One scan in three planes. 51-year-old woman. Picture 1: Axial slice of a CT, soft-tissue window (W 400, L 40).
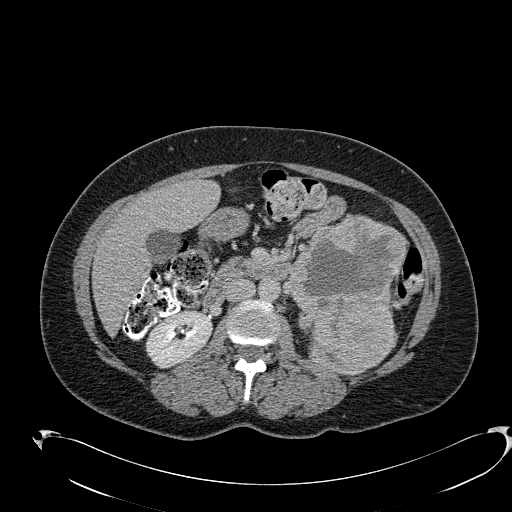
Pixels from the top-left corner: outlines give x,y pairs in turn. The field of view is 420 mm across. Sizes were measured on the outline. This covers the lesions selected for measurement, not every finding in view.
- Left renal mass: 129 × 92 mm, mean 65 HU; outline (354,214,393,227,404,236,406,245,403,262,390,285,390,313,395,343,380,363,361,370,346,367,316,343,311,318,294,301,289,285,289,273,293,263,307,248,316,230)
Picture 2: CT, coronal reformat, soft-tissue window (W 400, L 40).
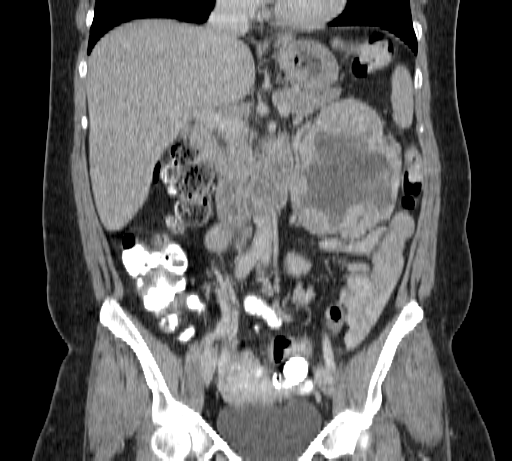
- Left renal mass: 117 × 87 mm, mean 50 HU; outline (339,99,358,99,371,106,383,122,381,126,384,137,394,147,396,155,400,159,400,178,391,214,389,218,382,220,357,237,342,237,336,233,311,233,305,229,299,213,291,202,290,185,300,167,301,140,318,114,328,103,336,102)
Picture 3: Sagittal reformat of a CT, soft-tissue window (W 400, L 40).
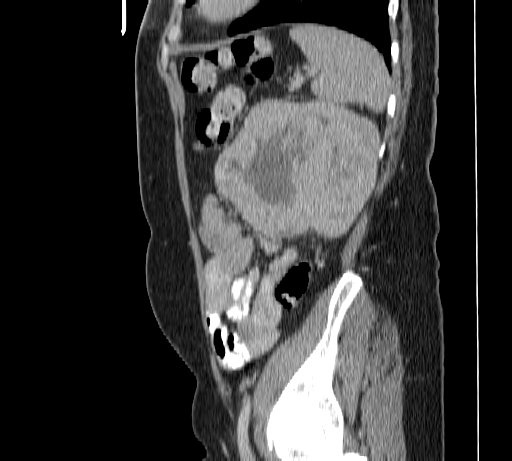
- Left renal mass: 135 × 114 mm, averaging 70 HU; outline (265,99,288,99,324,107,370,140,376,166,364,203,328,219,311,219,306,233,294,237,268,237,254,229,231,202,218,192,213,182,214,168,220,154,242,131,251,107)
Whole left renal mass: 136 × 87 mm across and 114 mm from top to bottom; volume about 620 mL. Its size fits the recorded stage, pT2b.
The left renal mass proved to be clear cell RCC.